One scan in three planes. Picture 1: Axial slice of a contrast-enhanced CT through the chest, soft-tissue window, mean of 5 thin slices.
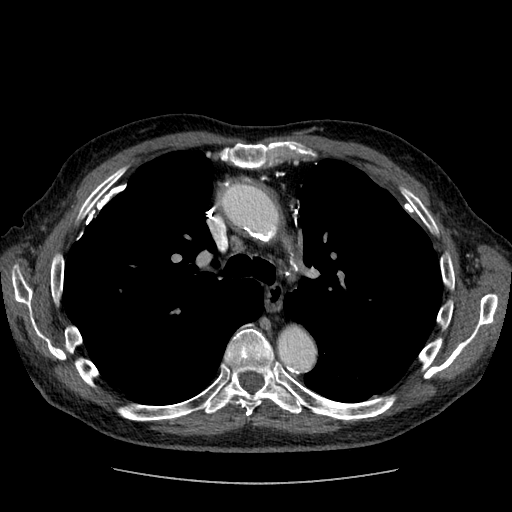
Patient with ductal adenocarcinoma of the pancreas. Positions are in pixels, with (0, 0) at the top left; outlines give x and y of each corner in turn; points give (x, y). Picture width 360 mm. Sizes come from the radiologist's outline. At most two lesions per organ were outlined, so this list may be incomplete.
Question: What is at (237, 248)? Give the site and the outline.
Answer: Mediastinal lymph node, 9 mm in short axis; <outline>230 235 235 235 241 239 244 246 241 250 236 250 230 247</outline>.
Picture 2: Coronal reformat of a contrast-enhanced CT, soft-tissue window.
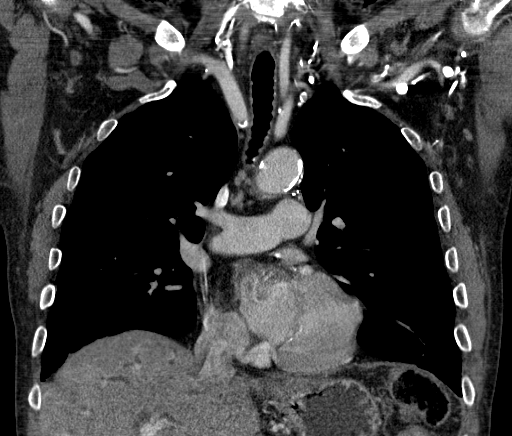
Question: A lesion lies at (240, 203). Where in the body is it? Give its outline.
Answer: Mediastinal lymph node, 11 mm in short axis; <outline>242 190 243 194 242 209 237 209 235 206 231 204 229 198 230 192</outline>.
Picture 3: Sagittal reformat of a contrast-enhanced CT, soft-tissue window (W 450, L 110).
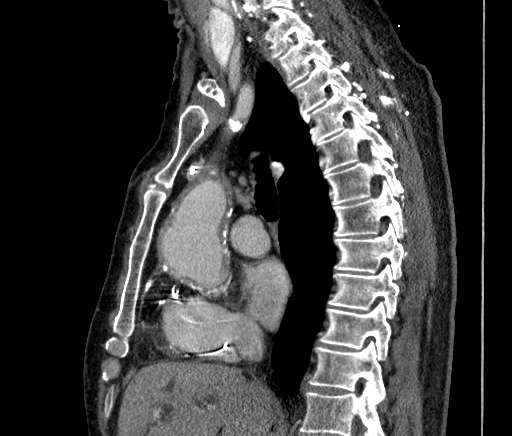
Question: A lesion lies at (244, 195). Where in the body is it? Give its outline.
Answer: Mediastinal lymph node, 10 mm in short axis; <outline>232 188 239 188 249 194 251 205 248 209 243 209 238 204</outline>.
Whole mediastinal lymph node: 14 × 9 × 16 mm (long axis, short axis, height); volume about 1.0 mL.